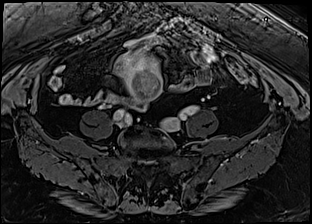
Post-contrast fat-suppressed T1-weighted MRI, axial slice.
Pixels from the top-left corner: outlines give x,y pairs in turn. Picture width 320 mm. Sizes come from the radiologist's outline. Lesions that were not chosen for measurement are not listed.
- Outer part of the uterus: 54 × 41 mm; outline (146,51,159,59,163,85,162,91,157,97,147,102,139,102,133,100,126,87,124,72,133,57,140,52)